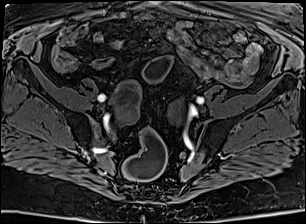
Picture 1: Axial slice of a post-contrast fat-suppressed T1-weighted MRI.
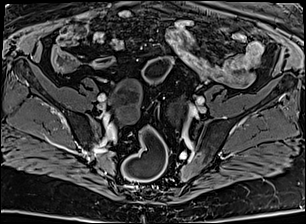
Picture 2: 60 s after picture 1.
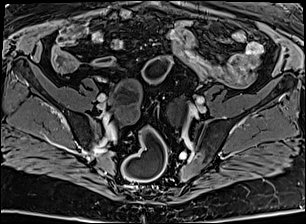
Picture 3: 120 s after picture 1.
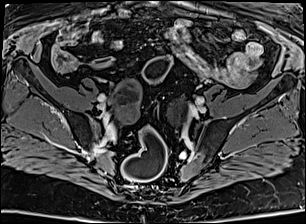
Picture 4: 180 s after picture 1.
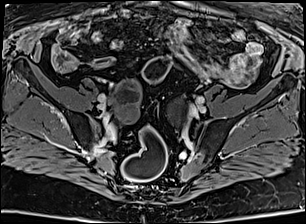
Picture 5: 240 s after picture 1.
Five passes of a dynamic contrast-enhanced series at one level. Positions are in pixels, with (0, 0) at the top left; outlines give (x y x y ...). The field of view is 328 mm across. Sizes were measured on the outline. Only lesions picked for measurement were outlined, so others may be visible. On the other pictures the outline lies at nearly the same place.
Mass in the right ovary: 50 mm in long axis; outline (127 79 136 79 141 88 139 117 131 124 125 124 119 121 113 110 113 95 115 88 120 81). The picture shows the outer part of the lesion in the left ovary, 34 × 18 mm; outline (180 96 182 97 183 100 181 121 179 127 176 127 171 125 167 119 166 111 167 106 170 100).
Compared with picture 1, the mass in the right ovary has a signal of 1.1× on picture 2, 1.1× on picture 3, 1.1× on picture 4 and 1.2× on picture 5.